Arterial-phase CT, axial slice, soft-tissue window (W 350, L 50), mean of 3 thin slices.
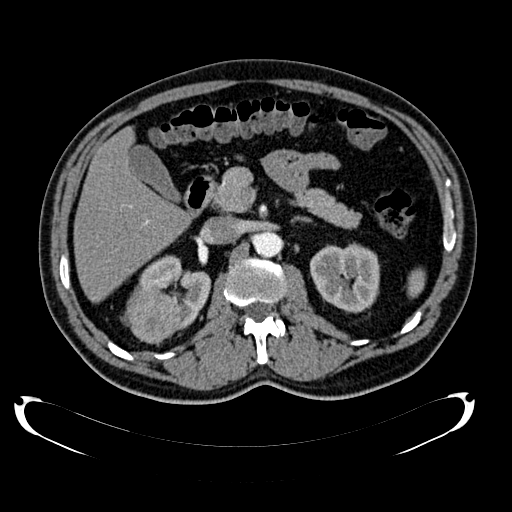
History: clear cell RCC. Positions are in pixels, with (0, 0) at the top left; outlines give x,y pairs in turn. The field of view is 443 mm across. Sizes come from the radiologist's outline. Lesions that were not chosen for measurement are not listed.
FINDINGS: A mass in the right kidney is seen (44 mm in long axis, mean 75 HU); outline (147,294,160,294,167,296,176,305,178,312,178,319,175,328,165,337,155,341,144,340,132,330,129,321,129,312,132,302).